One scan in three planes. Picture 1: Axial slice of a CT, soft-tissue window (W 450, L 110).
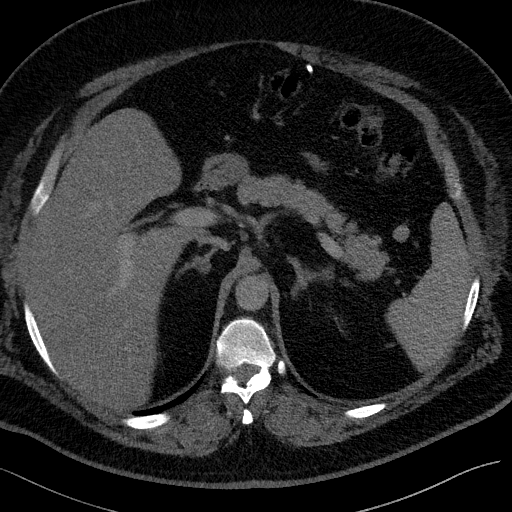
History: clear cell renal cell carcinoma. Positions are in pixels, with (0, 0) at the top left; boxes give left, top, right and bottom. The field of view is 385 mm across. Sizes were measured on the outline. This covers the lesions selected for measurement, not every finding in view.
FINDINGS:
1. A right adrenal lesion is seen (1.4 × 1.1 cm, mean 25 HU); <box>194 257 210 272</box>.
2. The picture shows an abdominal lymph node, 1.2 cm in short axis, averaging 55 HU; <box>392 225 409 241</box>.
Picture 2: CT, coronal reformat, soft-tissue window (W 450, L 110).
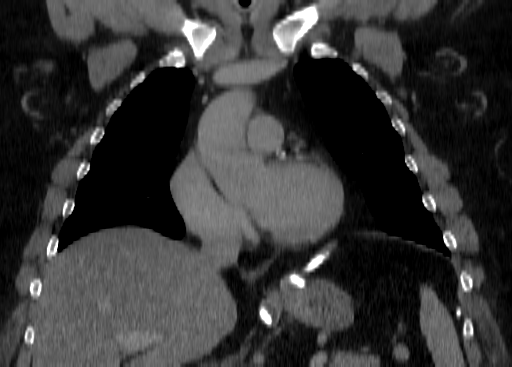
FINDINGS: Abdominal lymph node: 1.5 × 1.2 cm, mean 50 HU; <box>393 343 409 362</box>.
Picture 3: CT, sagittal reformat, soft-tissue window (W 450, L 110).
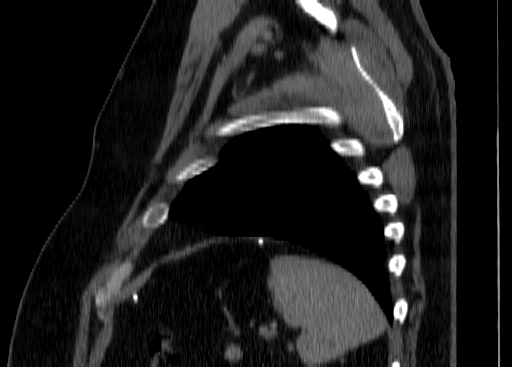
FINDINGS: Abdominal lymph node: 1.3 cm in short axis, averaging 45 HU; <box>225 343 241 362</box>.
Over the whole scan the abdominal lymph node measures 1.4 × 1.2 cm across and 1.5 cm from top to bottom, about 1.2 mL.